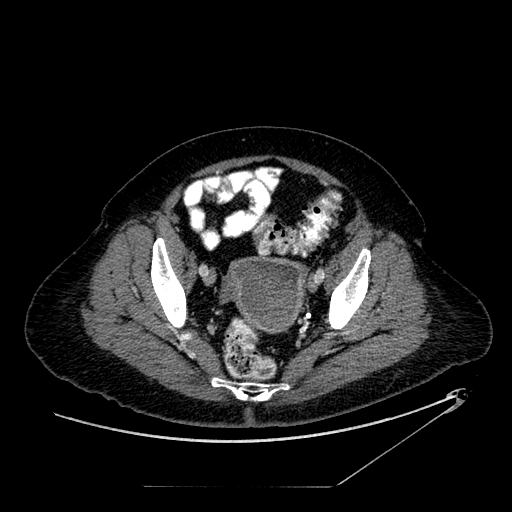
Picture 1: Contrast-enhanced CT, axial slice, soft-tissue window (W 400, L 90).
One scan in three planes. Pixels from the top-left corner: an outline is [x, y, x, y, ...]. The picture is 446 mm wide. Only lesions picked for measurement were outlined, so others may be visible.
Tumor-bearing uterus: 7.6 × 6.8 cm, about 60 HU; outline [266, 257, 286, 260, 305, 268, 307, 274, 300, 308, 287, 329, 266, 332, 252, 326, 243, 317, 236, 305, 230, 277, 230, 266, 234, 260].
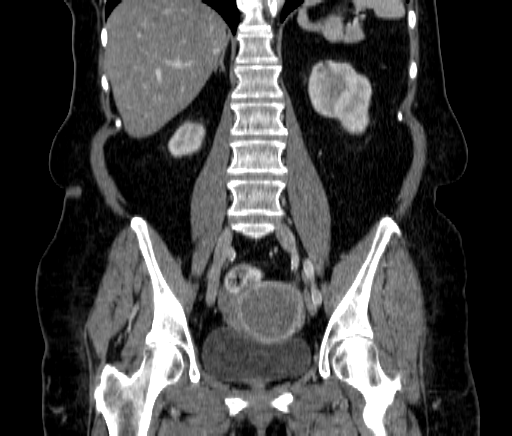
Picture 2: Coronal reformat of a contrast-enhanced CT, soft-tissue window (W 400, L 90).
Tumor-bearing uterus: 6.8 × 5.5 cm, about 65 HU; outline [262, 281, 281, 281, 298, 290, 302, 298, 302, 326, 275, 343, 263, 343, 229, 325, 242, 290].
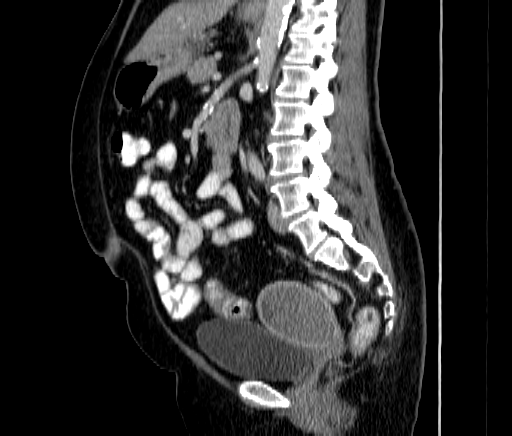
Picture 3: Contrast-enhanced CT, sagittal reformat, soft-tissue window (W 400, L 90).
Tumor-bearing uterus: 8.6 cm in long axis, about 65 HU; outline [276, 281, 297, 281, 319, 293, 340, 325, 343, 343, 327, 346, 297, 346, 287, 343, 269, 331, 260, 320, 256, 305, 261, 290].
Whole tumor-bearing uterus: 7.7 × 7.1 cm across and 5.8 cm from top to bottom; volume about 150 mL.
Pathology of the tumor in the uterus: endometrioid adenocarcinoma of the endometrium.